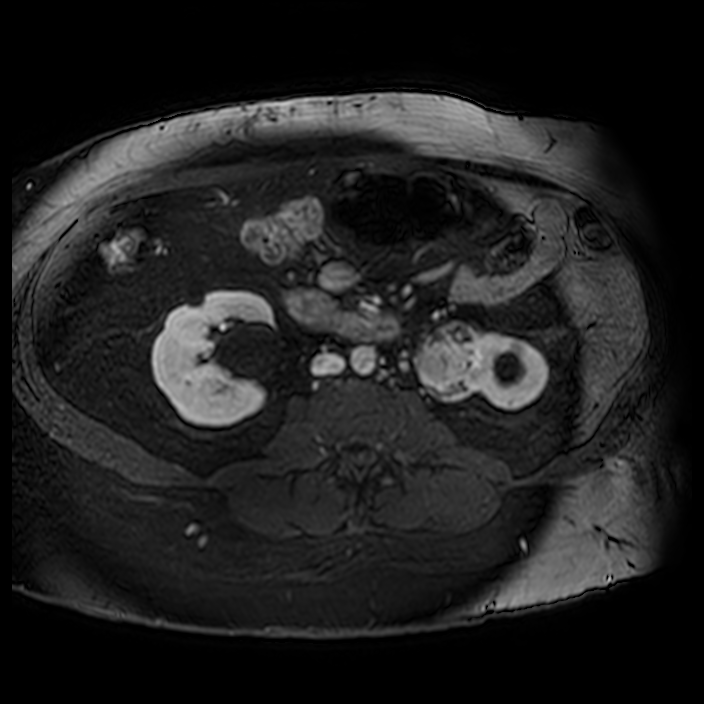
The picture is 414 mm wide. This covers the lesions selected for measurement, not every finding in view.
The picture shows a tumor in the left kidney, 50 × 39 mm.
The tumor in the left kidney proved to be clear cell renal cell carcinoma.
Post-contrast fat-suppressed T1-weighted MRI, axial slice.